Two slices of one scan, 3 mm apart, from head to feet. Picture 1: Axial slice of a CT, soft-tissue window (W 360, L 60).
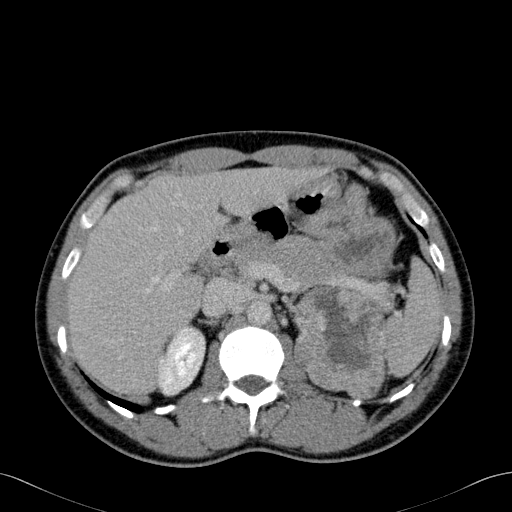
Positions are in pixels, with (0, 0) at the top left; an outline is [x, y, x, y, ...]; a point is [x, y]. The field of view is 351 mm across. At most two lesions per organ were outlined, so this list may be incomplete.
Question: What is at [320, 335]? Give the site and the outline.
Answer: Mass in the left kidney, 84 × 67 mm, averaging 60 HU; outline [320, 287, 349, 288, 366, 297, 382, 313, 384, 320, 384, 378, 382, 386, 374, 395, 358, 399, 346, 391, 324, 388, 315, 384, 297, 364, 295, 357, 298, 327, 295, 312, 300, 299, 313, 289].
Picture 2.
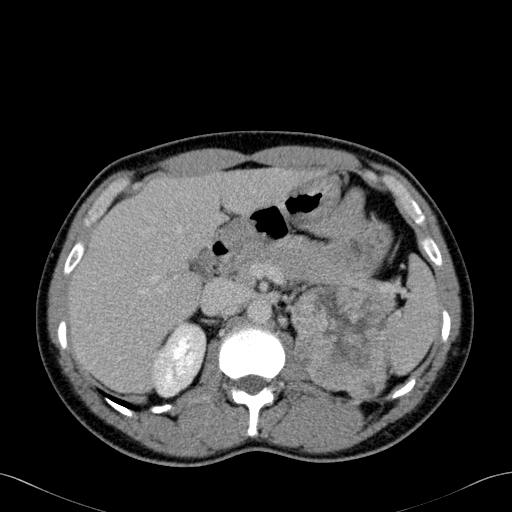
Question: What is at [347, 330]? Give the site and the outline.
Answer: Mass in the left kidney, 86 × 69 mm, averaging 70 HU; outline [346, 286, 366, 296, 383, 313, 388, 362, 384, 387, 376, 395, 360, 399, 347, 391, 330, 390, 316, 383, 296, 363, 294, 351, 296, 332, 291, 314, 298, 298, 309, 289].